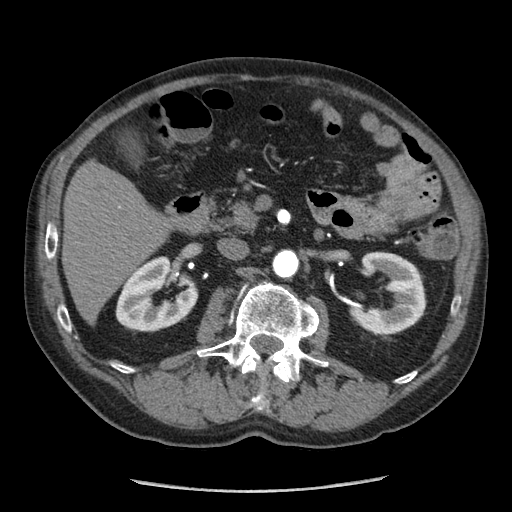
Axial slice of an arterial-phase CT, soft-tissue window (W 400, L 40).
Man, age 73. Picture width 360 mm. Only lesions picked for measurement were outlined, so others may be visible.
- Mass in the pancreas: 22 mm in long axis, averaging 35 HU
Tissue diagnosis of the mass in the pancreas: ductal adenocarcinoma of the pancreas.